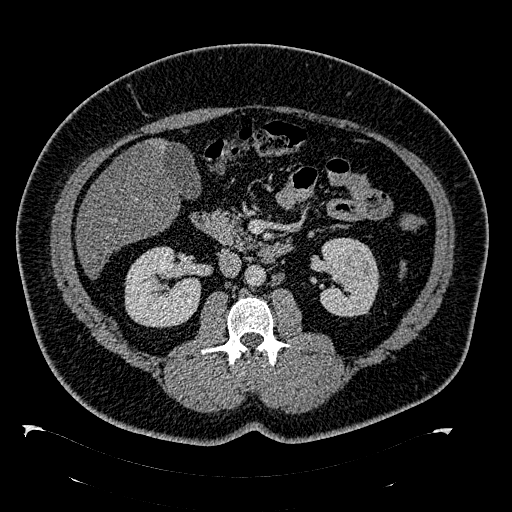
Venous-phase CT, axial slice, soft-tissue window (W 350, L 50), mean of 3 thin slices.
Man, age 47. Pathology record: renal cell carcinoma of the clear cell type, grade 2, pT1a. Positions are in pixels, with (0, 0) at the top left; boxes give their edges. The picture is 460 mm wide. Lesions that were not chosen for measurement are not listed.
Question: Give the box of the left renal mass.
Answer: Box (left=330, top=247, right=369, bottom=285), 38 mm in long axis, averaging 90 HU.